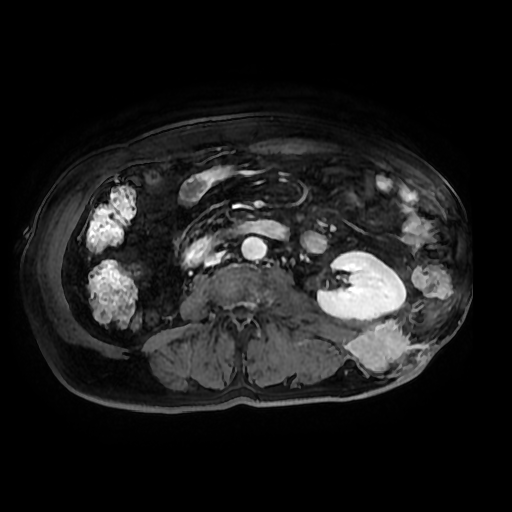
Post-contrast fat-suppressed T1-weighted MRI, axial slice.
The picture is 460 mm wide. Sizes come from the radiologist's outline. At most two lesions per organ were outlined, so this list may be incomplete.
- Outer part of the tumor in the left kidney: 10 × 9 mm
- Mass in the posterior abdominal wall: 54 × 40 mm